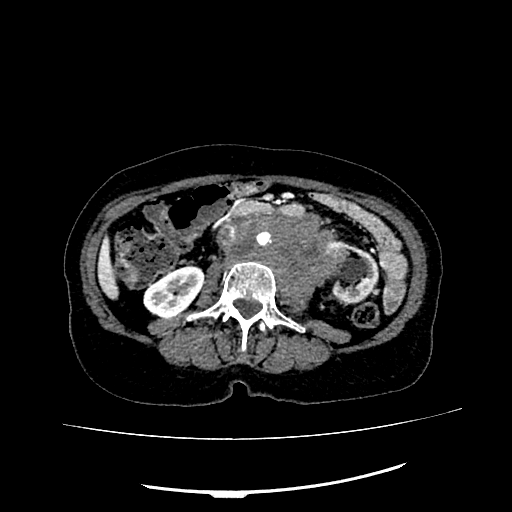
Picture 1: Contrast-enhanced CT, axial slice, soft-tissue window (W 300, L 70).
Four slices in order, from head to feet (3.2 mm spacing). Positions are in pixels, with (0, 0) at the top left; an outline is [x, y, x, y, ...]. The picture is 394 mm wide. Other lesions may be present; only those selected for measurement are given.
The picture shows a retroperitoneal mass, 92 mm in long axis; outline [270, 213, 288, 217, 313, 214, 320, 224, 334, 229, 335, 237, 329, 245, 343, 253, 345, 259, 335, 267, 331, 278, 314, 287, 308, 295, 287, 294, 266, 264, 229, 258, 227, 245, 237, 225].
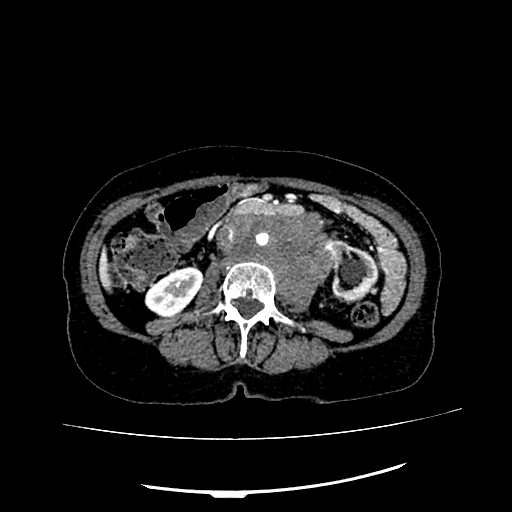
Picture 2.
A retroperitoneal mass is seen (84 × 68 mm); outline [265, 214, 311, 214, 320, 217, 326, 247, 334, 261, 309, 300, 296, 302, 284, 298, 275, 274, 268, 267, 251, 261, 236, 262, 229, 259, 228, 244, 232, 226, 238, 220].
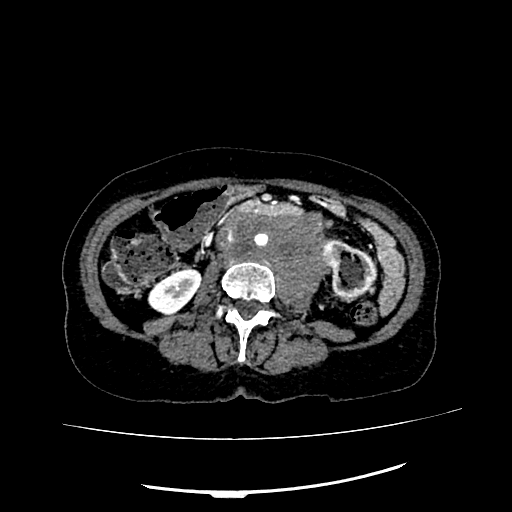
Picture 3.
Retroperitoneal mass: 90 × 67 mm; outline [321, 212, 321, 229, 325, 236, 321, 255, 327, 272, 304, 310, 296, 310, 284, 305, 279, 296, 274, 274, 267, 267, 257, 263, 234, 264, 228, 254, 229, 225, 234, 217].
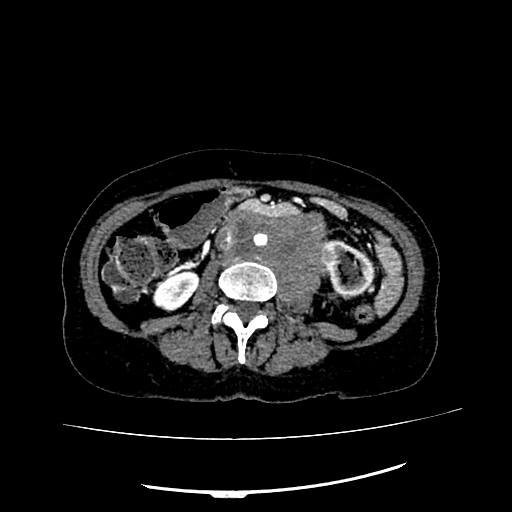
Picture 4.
A retroperitoneal mass is seen (90 mm in long axis); outline [250, 213, 275, 218, 319, 213, 327, 232, 325, 248, 329, 267, 309, 303, 298, 305, 285, 300, 276, 278, 267, 267, 253, 262, 230, 261, 228, 255, 227, 223, 232, 215].